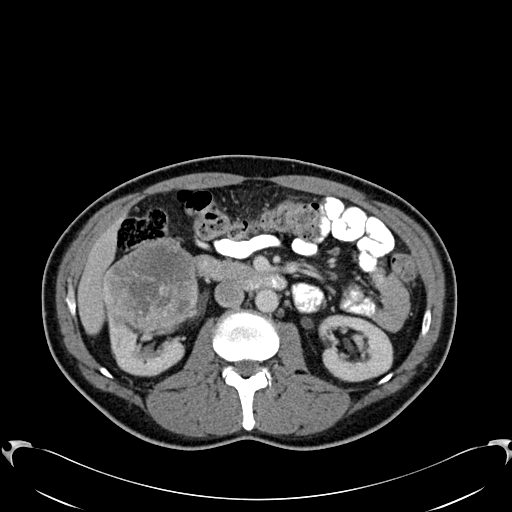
Picture 1: Axial slice of a CT, soft-tissue window (W 350, L 50). 395 mm wide.
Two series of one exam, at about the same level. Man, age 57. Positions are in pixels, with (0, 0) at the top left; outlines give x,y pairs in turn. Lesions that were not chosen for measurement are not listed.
Measured lesion: A right renal mass is seen (76 mm in long axis, about 55 HU); outline (158,238,173,240,188,251,196,271,198,294,192,310,174,325,150,329,131,326,116,318,108,309,102,294,107,272,138,244).
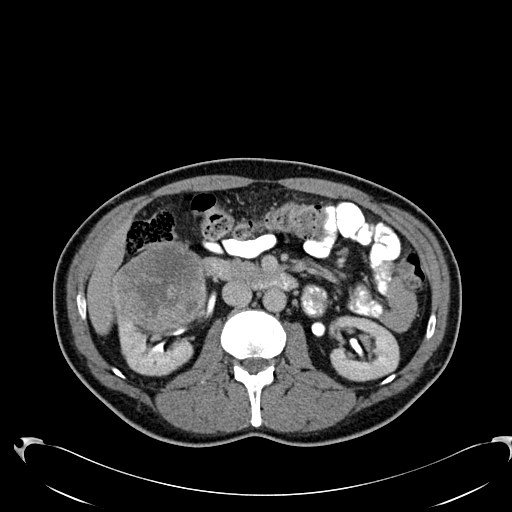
Picture 2: Contrast-enhanced CT (delayed phase), axial slice, soft-tissue window (W 350, L 50), mean of 3 thin slices. 402 mm wide.
A right renal mass is seen (76 mm in long axis, mean 50 HU); outline (171,243,198,255,202,267,205,299,203,307,178,327,153,331,138,325,117,308,112,296,112,280,124,264,156,245).
The right renal mass measures 55 HU on picture 1 and 50 HU on picture 2 (delayed phase).
Pathology of the right renal mass: renal cell carcinoma of the clear cell type.